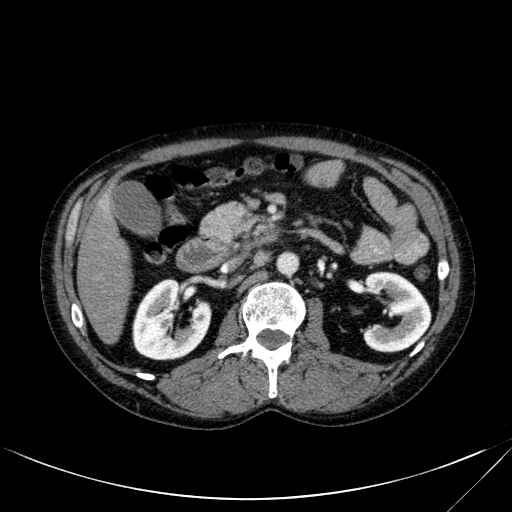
Contrast-enhanced CT, axial slice, soft-tissue window (W 350, L 50).
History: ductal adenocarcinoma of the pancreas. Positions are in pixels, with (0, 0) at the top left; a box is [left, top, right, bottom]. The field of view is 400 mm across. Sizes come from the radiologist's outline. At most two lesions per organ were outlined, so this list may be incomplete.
Measured lesions: The picture shows a retroperitoneal lymph node, 16 × 12 mm; box [252, 249, 270, 267]. The picture shows the outer part of the tumor in the head of the pancreas, 18 mm in long axis; box [257, 223, 276, 243].